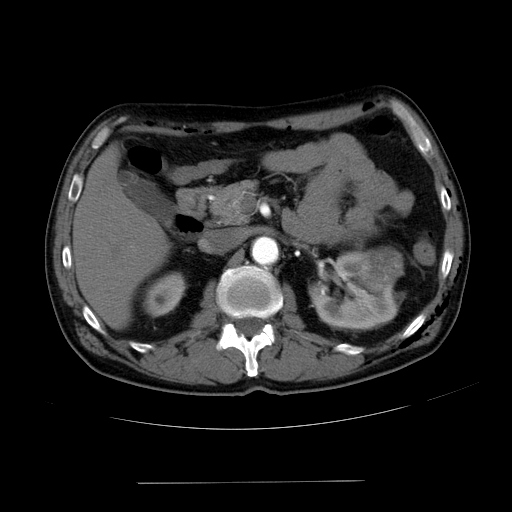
Picture 1: Contrast-enhanced CT, axial slice, soft-tissue window (W 400, L 90).
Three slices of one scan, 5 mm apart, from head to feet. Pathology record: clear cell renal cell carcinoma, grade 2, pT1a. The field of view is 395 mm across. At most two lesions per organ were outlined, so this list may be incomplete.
The picture shows a mass in the left kidney, 38 mm in long axis, about 60 HU.
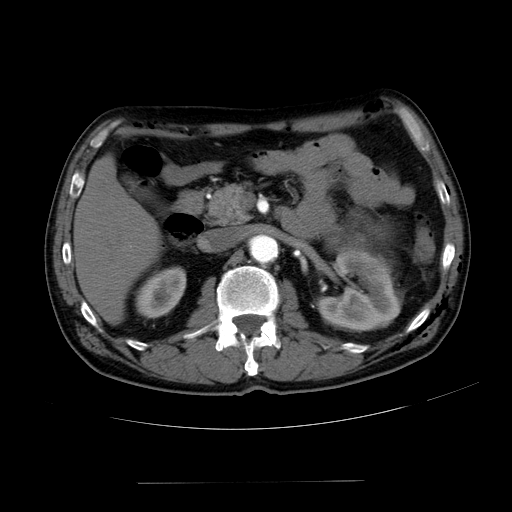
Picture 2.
The edge of the lesion in the left kidney is seen (57 mm in long axis).
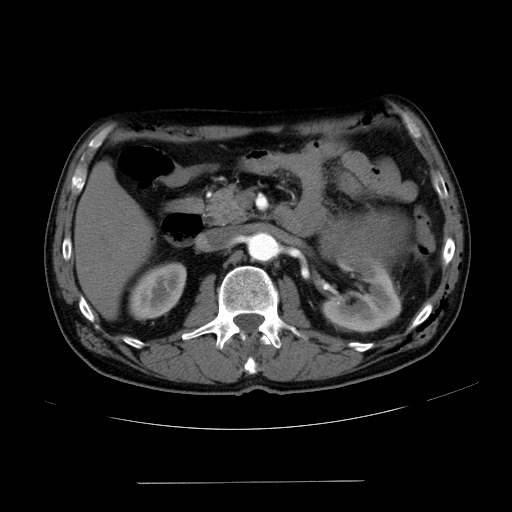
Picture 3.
The picture shows the edge of the lesion in the left kidney, 74 × 44 mm.